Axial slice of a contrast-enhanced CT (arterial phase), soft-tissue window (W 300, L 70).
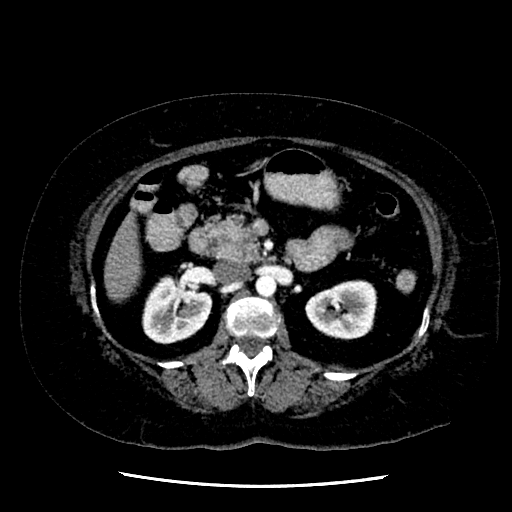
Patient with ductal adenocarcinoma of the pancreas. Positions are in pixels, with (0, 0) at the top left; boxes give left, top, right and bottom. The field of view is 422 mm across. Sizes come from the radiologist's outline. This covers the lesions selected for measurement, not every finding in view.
FINDINGS: A tumor in the head of the pancreas is seen (2.8 × 2.2 cm, about 95 HU); <box>215 231 248 257</box>.